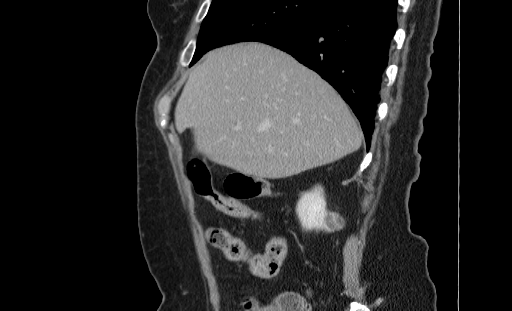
Sagittal reformat of a contrast-enhanced CT (delayed phase), soft-tissue window (W 400, L 50).
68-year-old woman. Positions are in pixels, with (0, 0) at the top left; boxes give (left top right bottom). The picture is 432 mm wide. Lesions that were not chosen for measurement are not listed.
A right renal lesion is seen (1.9 × 1.8 cm); box (322 212 344 232).